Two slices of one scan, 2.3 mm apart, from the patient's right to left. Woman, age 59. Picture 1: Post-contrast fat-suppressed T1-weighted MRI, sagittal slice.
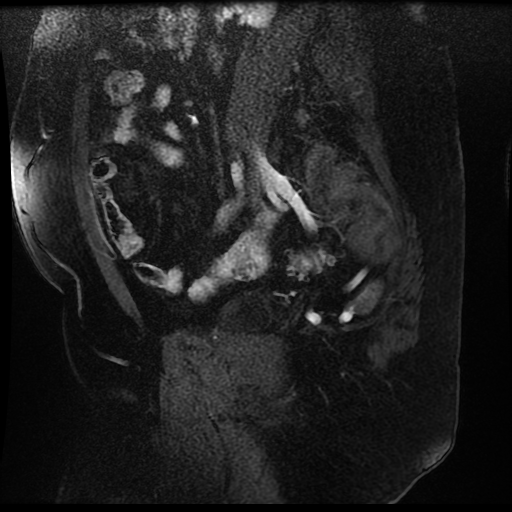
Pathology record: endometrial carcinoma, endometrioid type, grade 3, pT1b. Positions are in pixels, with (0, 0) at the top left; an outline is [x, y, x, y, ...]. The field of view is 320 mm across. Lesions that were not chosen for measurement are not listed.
- Uterus: 28 × 20 mm; outline [249, 236, 259, 236, 264, 239, 268, 247, 270, 260, 267, 270, 262, 275, 250, 279, 242, 272, 239, 265, 240, 250, 242, 243]
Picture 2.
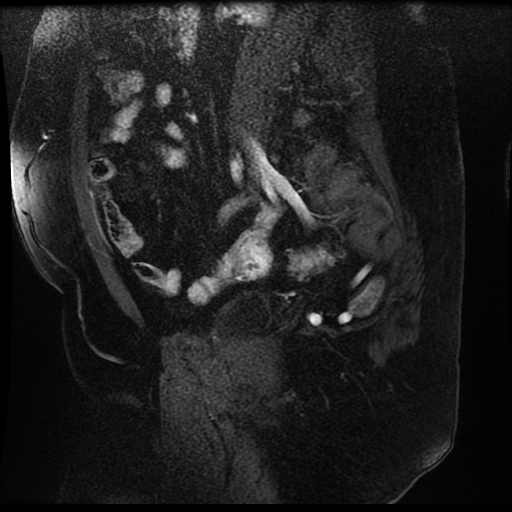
- Uterus with the tumor inside it: 29 × 24 mm; outline [250, 235, 256, 235, 261, 237, 268, 243, 272, 251, 273, 259, 267, 274, 256, 280, 245, 279, 236, 271, 235, 266, 235, 256, 238, 245, 242, 238]